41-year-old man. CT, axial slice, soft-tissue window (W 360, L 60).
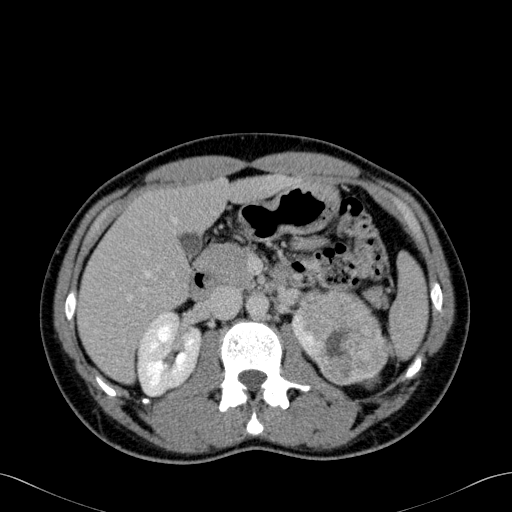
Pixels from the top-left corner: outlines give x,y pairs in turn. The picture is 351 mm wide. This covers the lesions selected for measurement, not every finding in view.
- Left renal mass: 8.0 × 5.1 cm; outline (314,289,323,292,337,290,351,293,365,303,372,311,388,351,385,364,379,372,379,383,376,387,368,388,359,382,337,384,322,373,313,357,313,339,300,326,296,316,301,300,306,294)